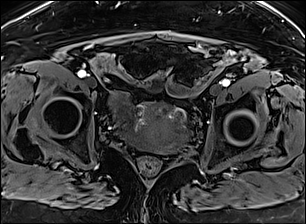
Picture 1: Post-contrast fat-suppressed T1-weighted MRI, axial slice.
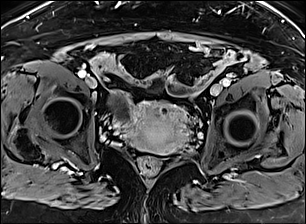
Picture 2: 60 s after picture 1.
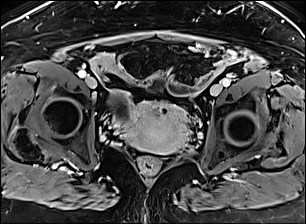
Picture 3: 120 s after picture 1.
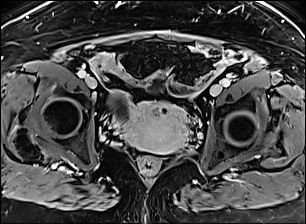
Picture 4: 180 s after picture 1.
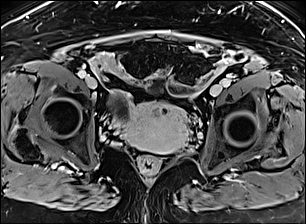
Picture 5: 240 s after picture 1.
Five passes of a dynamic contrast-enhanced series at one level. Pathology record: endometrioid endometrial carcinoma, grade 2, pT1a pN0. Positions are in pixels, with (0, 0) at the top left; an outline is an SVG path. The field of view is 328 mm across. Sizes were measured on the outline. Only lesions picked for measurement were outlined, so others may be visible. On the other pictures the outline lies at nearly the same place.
FINDINGS:
1. The picture shows the edge of the right ovarian mass, 3.8 × 2.2 cm; outline M114 91H119L126 94L129 101L131 115L130 121L127 123L120 124L115 122L113 112L108 104L109 95Z.
2. The picture shows the outer part of the lesion in the left ovary, 2.4 × 1.5 cm; outline M162 78L165 80L160 93L151 94L146 91L154 79Z.
3. An endometrial mass is seen (4.3 × 2.8 cm); outline M158 104L168 106L172 111L171 135L168 141L162 143L151 141L147 135L149 112L153 105Z.
Signal of the right ovarian mass, relative to picture 1: 1.5× on picture 2, 1.6× on picture 3, 1.5× on picture 4 and 1.4× on picture 5.